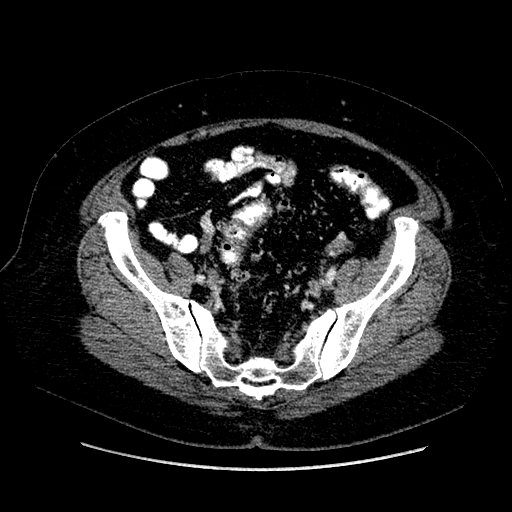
Picture 1: Axial slice of a contrast-enhanced CT, soft-tissue window (W 300, L 70).
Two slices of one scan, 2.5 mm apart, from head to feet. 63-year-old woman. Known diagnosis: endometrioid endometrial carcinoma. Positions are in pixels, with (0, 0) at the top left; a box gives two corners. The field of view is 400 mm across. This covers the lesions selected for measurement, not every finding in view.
Selected for measurement:
- Outer part of the left pelvic lymph node: 5 × 4 mm; box x1=328 y1=284 x2=332 y2=289
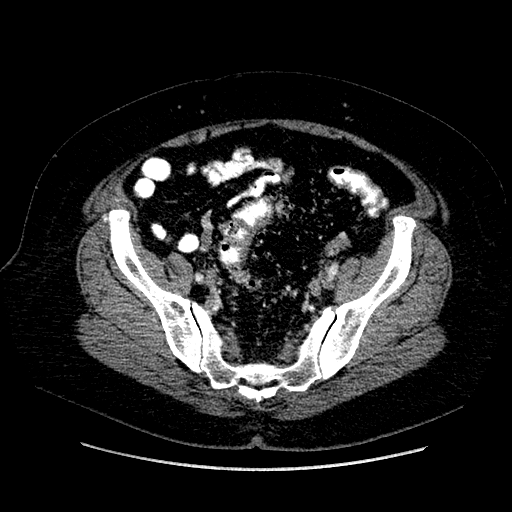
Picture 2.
- Left pelvic lymph node: 8 × 8 mm; box x1=325 y1=281 x2=334 y2=290